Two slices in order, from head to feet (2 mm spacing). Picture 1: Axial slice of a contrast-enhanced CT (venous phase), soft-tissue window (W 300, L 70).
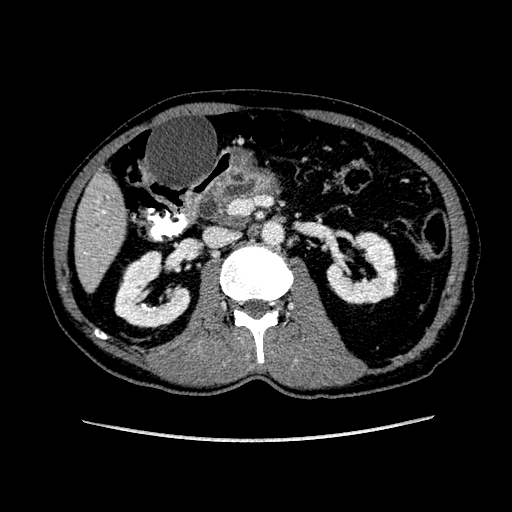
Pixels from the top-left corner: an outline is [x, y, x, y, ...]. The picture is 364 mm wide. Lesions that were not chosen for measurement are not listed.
The picture shows the edge of the pancreatic mass, 27 × 8 mm; outline [222, 212, 230, 216, 238, 216, 242, 218, 247, 218, 250, 219, 250, 220, 250, 222, 239, 227, 235, 227, 224, 223, 216, 222, 213, 220, 213, 218, 216, 213]. A mass in the pancreas is seen (25 mm in long axis, about 55 HU); outline [237, 149, 244, 149, 255, 153, 259, 162, 258, 174, 245, 178, 230, 178, 228, 174, 228, 165, 233, 151].
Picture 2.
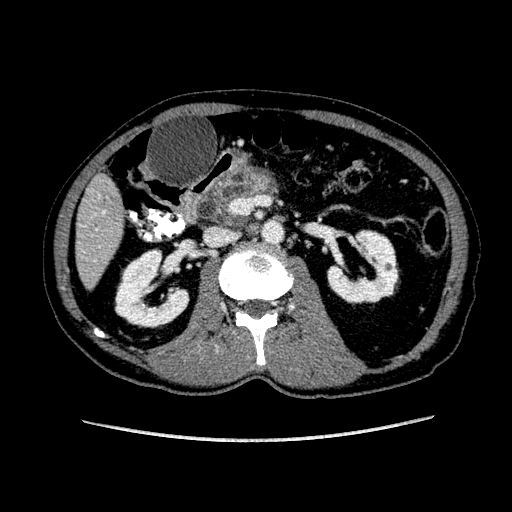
The picture shows the outer part of the pancreatic mass, 28 × 10 mm; outline [221, 211, 249, 219, 248, 222, 235, 227, 212, 222, 211, 219, 213, 214]. A mass in the pancreas is seen (24 × 21 mm, averaging 60 HU); outline [244, 152, 256, 157, 258, 163, 256, 175, 246, 178, 229, 177, 229, 165, 236, 153].